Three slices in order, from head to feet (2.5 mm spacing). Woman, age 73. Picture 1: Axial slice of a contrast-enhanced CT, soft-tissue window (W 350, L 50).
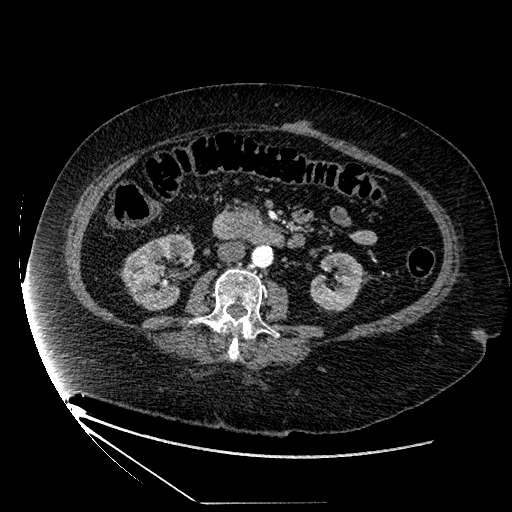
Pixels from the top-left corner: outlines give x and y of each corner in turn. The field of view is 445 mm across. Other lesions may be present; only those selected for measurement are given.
Tumor in the head of the pancreas: 29 × 25 mm, about 55 HU; <outline>242 209 252 211 258 219 259 231 254 235 246 237 235 234 230 230 229 225 229 218 232 212</outline>.
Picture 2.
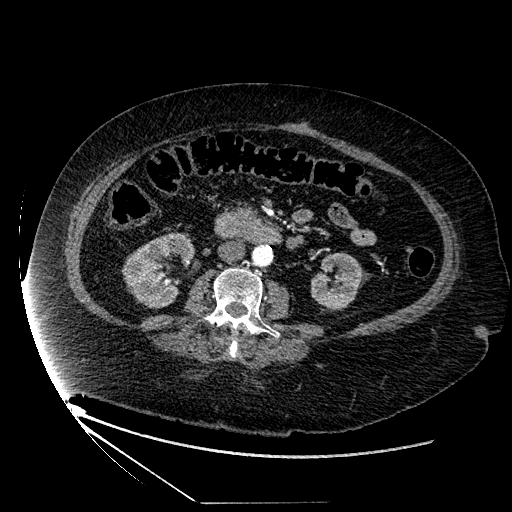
Tumor in the head of the pancreas: 23 mm in long axis, averaging 60 HU; <outline>248 212 253 214 258 224 257 230 250 234 242 234 237 232 233 224 233 219 236 213</outline>.
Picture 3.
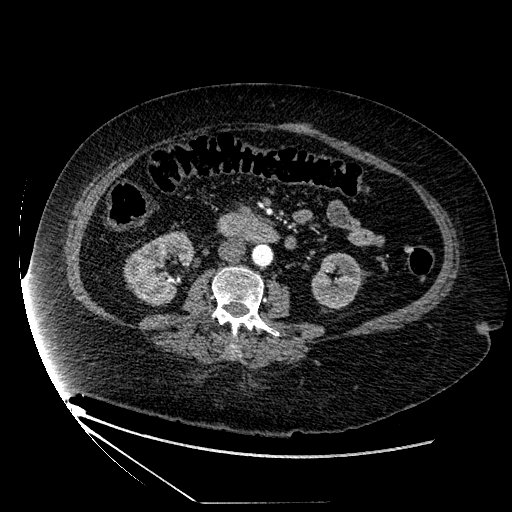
Outer part of the tumor in the head of the pancreas: 16 × 14 mm; <outline>245 216 253 217 256 224 255 229 249 231 242 231 239 226 240 218</outline>.
The tumor in the head of the pancreas proved to be pancreatic ductal adenocarcinoma.